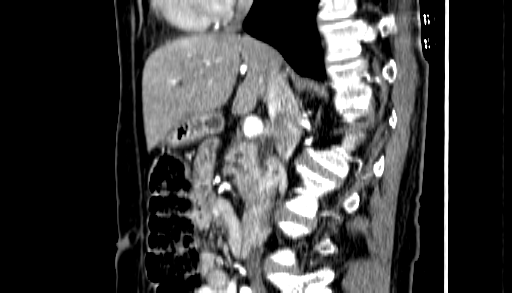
Contrast-enhanced CT, sagittal reformat, soft-tissue window (W 300, L 70).
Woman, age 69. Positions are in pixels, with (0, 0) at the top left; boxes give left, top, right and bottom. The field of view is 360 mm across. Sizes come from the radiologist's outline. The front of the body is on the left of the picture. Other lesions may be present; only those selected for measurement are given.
[{"finding": "tumor in the pancreas", "details": "15 mm in long axis, averaging 90 HU", "box": "<box>237 179 256 198</box>"}]
Tissue diagnosis of the tumor in the pancreas: pancreatic ductal adenocarcinoma.